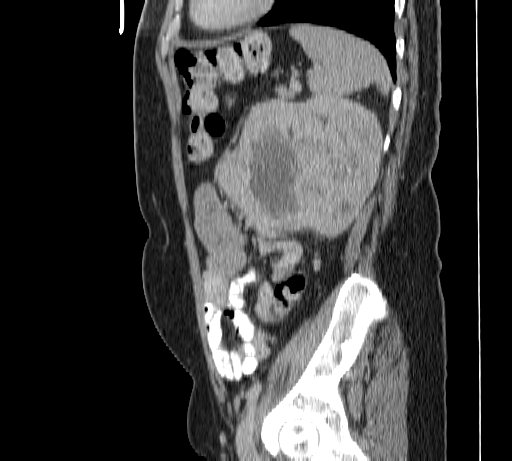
Sagittal reformat of a CT, soft-tissue window (W 400, L 40).
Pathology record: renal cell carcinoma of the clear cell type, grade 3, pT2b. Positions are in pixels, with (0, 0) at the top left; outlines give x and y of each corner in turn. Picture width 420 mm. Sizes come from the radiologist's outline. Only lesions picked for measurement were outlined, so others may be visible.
A mass in the left kidney is seen (13.5 cm in long axis, about 70 HU); <outline>267 99 305 102 334 114 352 130 370 140 379 165 366 184 359 203 344 204 331 215 308 220 300 229 283 237 269 237 255 229 219 188 215 168 236 146 251 107</outline>.